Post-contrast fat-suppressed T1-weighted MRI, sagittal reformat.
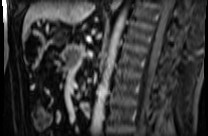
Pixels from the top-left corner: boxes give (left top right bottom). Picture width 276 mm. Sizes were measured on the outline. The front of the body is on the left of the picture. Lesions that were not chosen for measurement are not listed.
[{"finding": "tumor in the head of the pancreas", "details": "27 mm in long axis", "box": "(64 49 81 63)"}]
Pathology of the tumor in the head of the pancreas: pancreatic ductal adenocarcinoma.